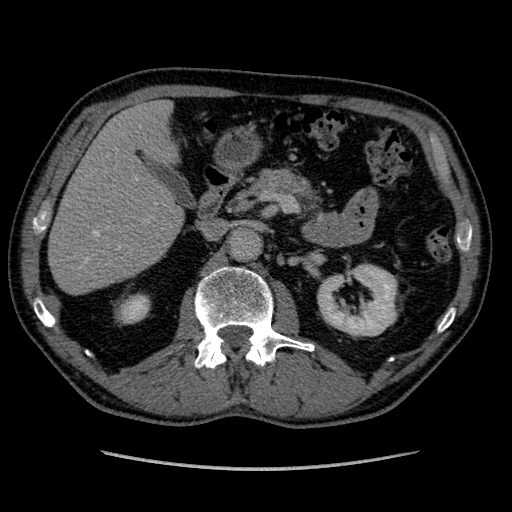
Picture 1: CT, axial slice, soft-tissue window (W 450, L 110).
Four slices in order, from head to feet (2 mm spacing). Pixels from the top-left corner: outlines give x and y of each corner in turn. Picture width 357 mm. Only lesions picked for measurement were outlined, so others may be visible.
FINDINGS: Outlined region in the pancreas: 34 × 14 mm, about 80 HU; <outline>281 168 304 177 309 181 315 191 315 198 309 200 279 188 273 181 273 172</outline>.
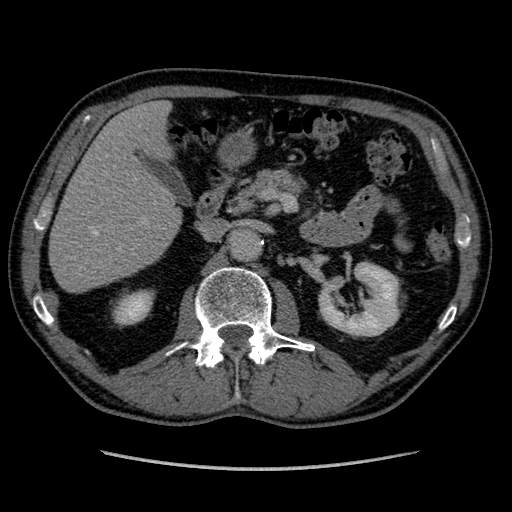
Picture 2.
FINDINGS: Outer part of the outlined region in the pancreas: 26 mm in long axis; <outline>283 170 298 177 303 180 305 185 305 191 300 194 290 192 274 182 272 177 273 171</outline>.
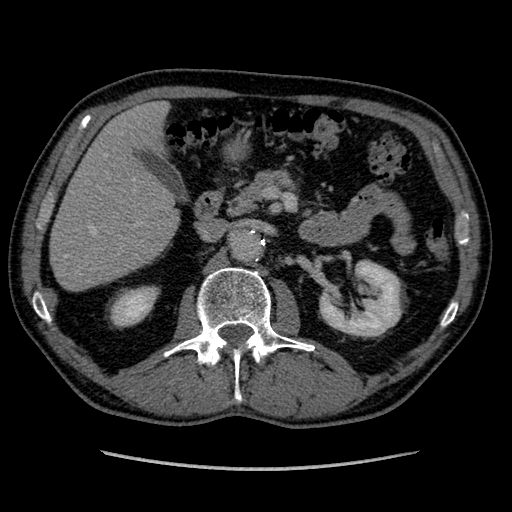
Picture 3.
FINDINGS: Outer part of the outlined region in the pancreas: 18 × 10 mm; <outline>281 170 286 172 292 178 295 184 295 187 293 189 288 189 279 184 274 176 274 171</outline>.
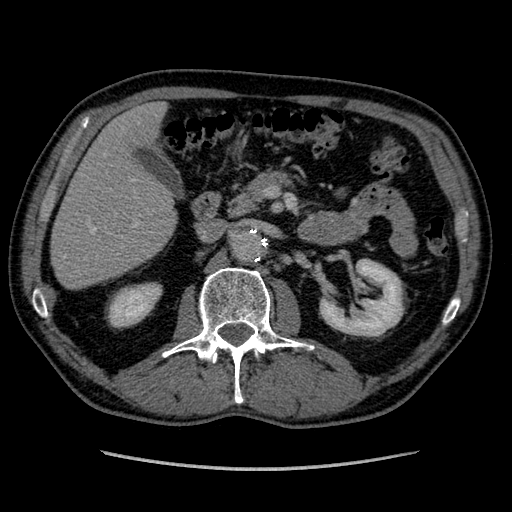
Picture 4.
FINDINGS: The outer part of the outlined region in the pancreas is seen (15 × 7 mm); <outline>275 171 279 171 286 174 292 183 291 186 281 184 274 177</outline>.